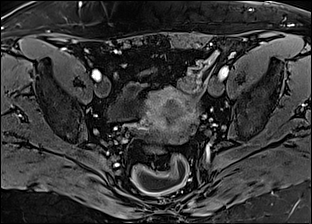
Picture 1: Axial slice of a post-contrast fat-suppressed T1-weighted MRI.
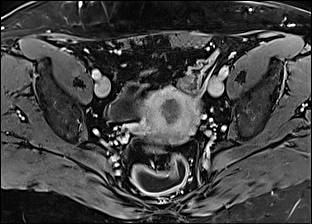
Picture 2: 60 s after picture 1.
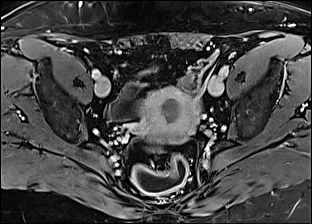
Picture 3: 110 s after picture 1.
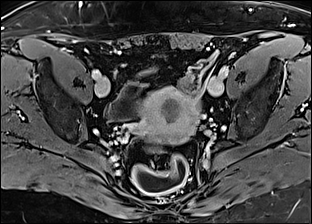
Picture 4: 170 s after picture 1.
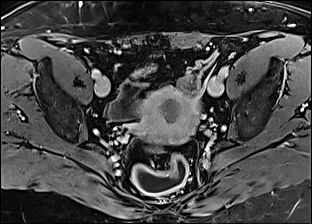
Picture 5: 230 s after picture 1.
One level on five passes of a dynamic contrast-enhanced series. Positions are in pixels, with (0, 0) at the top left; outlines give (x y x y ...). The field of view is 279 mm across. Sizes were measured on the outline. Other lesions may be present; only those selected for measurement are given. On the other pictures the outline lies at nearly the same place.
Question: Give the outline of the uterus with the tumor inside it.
Answer: Outline (172 85 196 101 199 110 198 118 193 129 185 137 174 141 156 141 144 136 140 131 141 118 135 108 138 102 146 99 149 92), 58 × 51 mm.
Signal of the uterus with the tumor inside it, relative to picture 1: 1.4× on picture 2, 1.4× on picture 3, 1.4× on picture 4 and 1.3× on picture 5.
The tumor in the uterus proved to be endometrial carcinoma, endometrioid type.